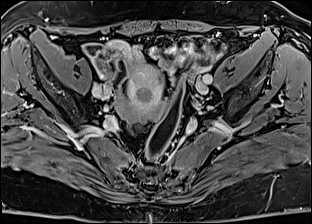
Axial slice of a post-contrast fat-suppressed T1-weighted MRI.
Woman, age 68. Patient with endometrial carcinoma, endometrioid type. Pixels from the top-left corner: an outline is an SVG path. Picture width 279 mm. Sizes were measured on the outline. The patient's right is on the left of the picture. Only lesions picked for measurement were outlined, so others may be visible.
Outer part of the uterus: 43 × 32 mm; outline M145 67H150L160 73L163 88L158 101L151 112L141 114L136 112L129 102L127 87L131 78L137 71Z.